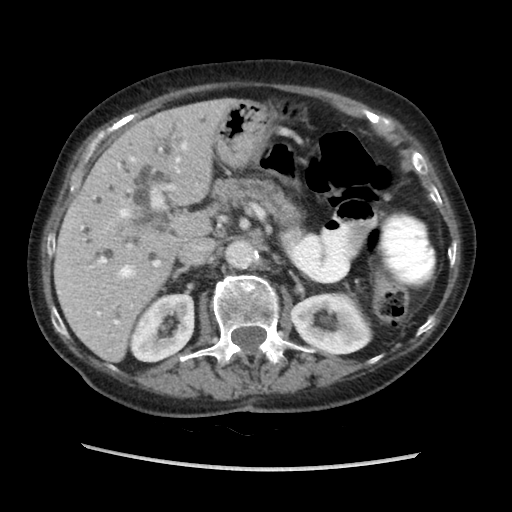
Picture 1: Contrast-enhanced CT, axial slice, soft-tissue window (W 400, L 50).
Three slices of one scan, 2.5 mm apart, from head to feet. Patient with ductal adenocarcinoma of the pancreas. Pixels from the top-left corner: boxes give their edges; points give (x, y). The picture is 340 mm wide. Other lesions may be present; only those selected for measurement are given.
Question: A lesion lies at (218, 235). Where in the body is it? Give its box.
Answer: Edge of the retroperitoneal lymph node, 7 mm in short axis; box (left=215, top=228, right=224, bottom=236).
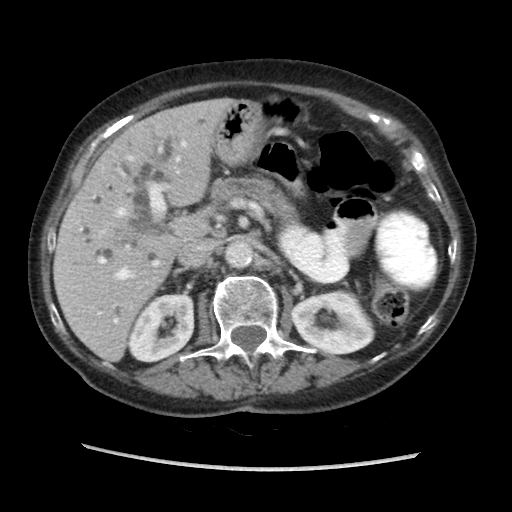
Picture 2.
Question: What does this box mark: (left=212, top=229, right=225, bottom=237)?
Answer: Outer part of the retroperitoneal lymph node, 6 mm in short axis.
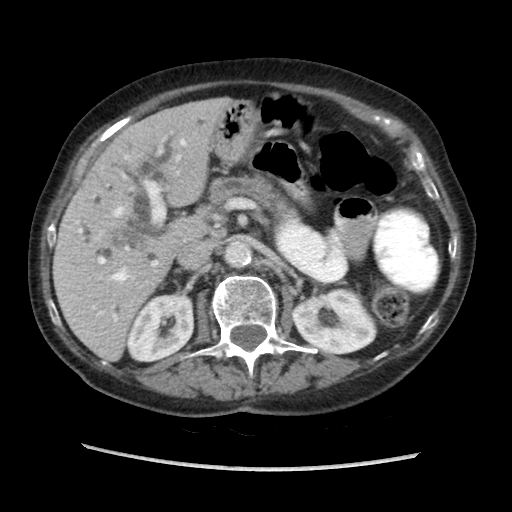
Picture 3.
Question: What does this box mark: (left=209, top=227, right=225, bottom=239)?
Answer: Retroperitoneal lymph node, 9 mm in short axis, averaging 105 HU.